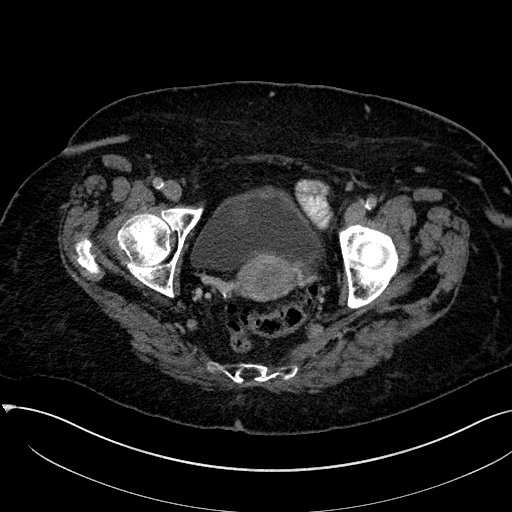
Picture 1: Axial slice of a contrast-enhanced CT, soft-tissue window (W 400, L 90).
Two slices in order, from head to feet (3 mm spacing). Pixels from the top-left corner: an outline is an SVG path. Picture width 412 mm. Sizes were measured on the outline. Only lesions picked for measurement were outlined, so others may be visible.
FINDINGS: Tumor-bearing uterus: 5.2 × 3.7 cm; outline M260 256L282 257L298 268L299 280L293 288L269 301L247 298L237 288L239 269Z.
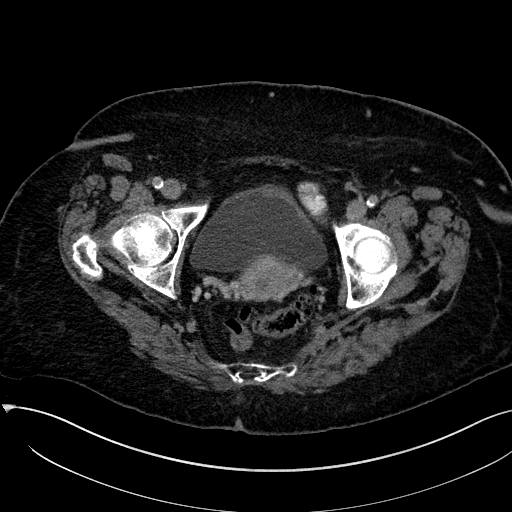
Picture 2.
FINDINGS: The picture shows the tumor-bearing uterus, 5.8 × 3.5 cm; outline M264 258L281 260L300 273L299 284L279 300L240 301L233 297L231 290L243 270Z.
IMPRESSION: The tumor in the uterus proved to be endometrial carcinoma, endometrioid type.